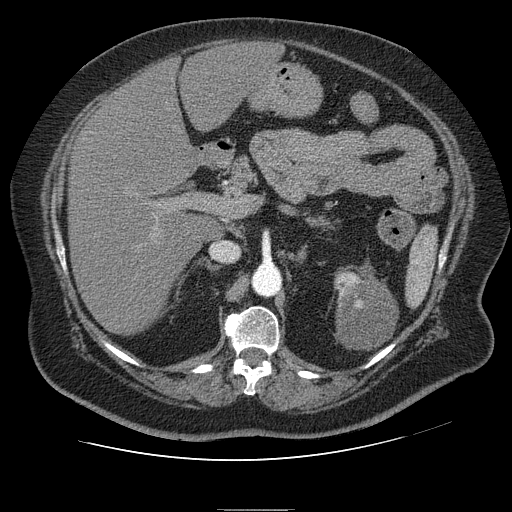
Picture 1: Axial slice of a contrast-enhanced CT, soft-tissue window.
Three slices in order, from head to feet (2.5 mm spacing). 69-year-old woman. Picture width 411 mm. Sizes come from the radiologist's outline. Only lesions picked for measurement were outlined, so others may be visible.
- Left renal mass: 60 × 49 mm
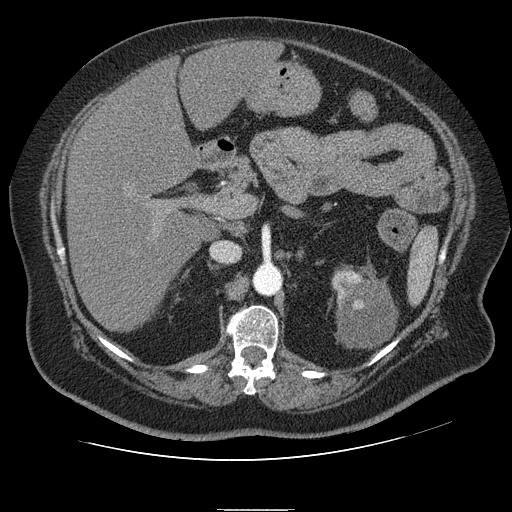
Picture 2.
- Left renal mass: 61 × 48 mm
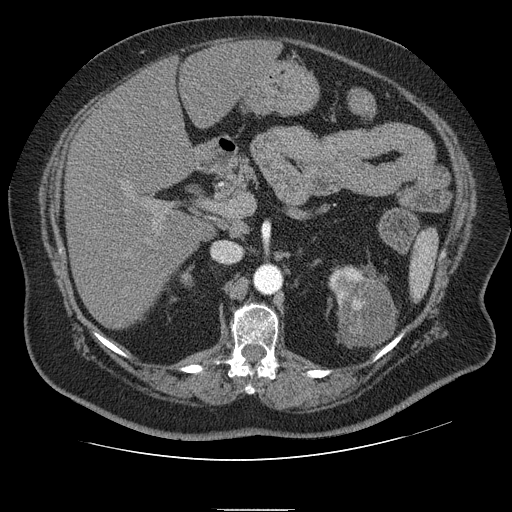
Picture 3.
- Outer part of the tumor in the right kidney: 15 × 11 mm
- Left renal mass: 57 × 47 mm